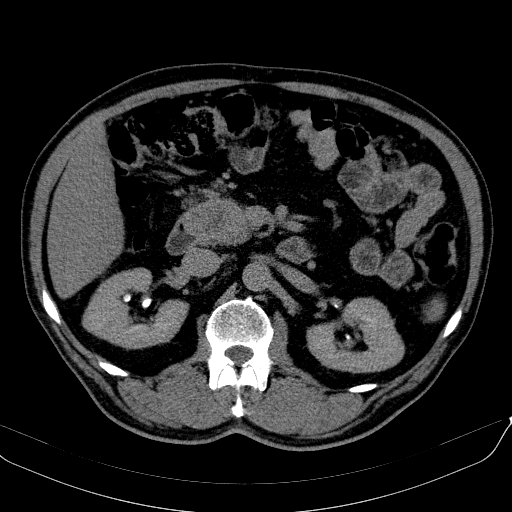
Picture 1: CT, axial slice, soft-tissue window (W 300, L 70).
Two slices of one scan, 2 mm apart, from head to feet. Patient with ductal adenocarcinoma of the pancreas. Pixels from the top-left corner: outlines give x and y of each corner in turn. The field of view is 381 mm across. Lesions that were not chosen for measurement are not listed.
[{"finding": "pancreatic head mass", "details": "2.7 × 2.2 cm, averaging 40 HU", "outline": "<outline>205 204 221 204 229 208 231 218 228 227 218 232 209 232 202 229 197 221 197 210</outline>"}]
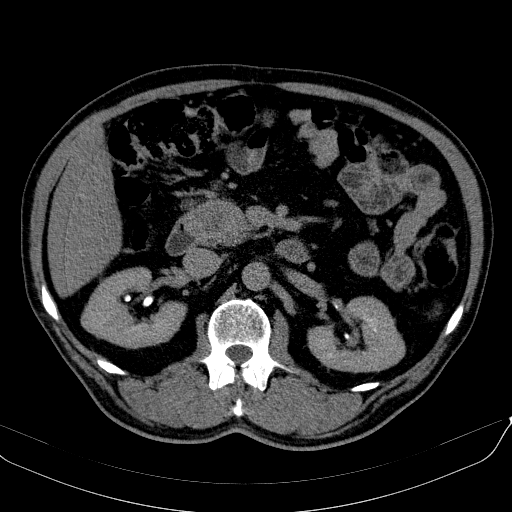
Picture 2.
[{"finding": "pancreatic head mass", "details": "2.3 cm in long axis, averaging 40 HU", "outline": "<outline>206 206 222 206 225 207 228 210 229 215 229 220 225 228 219 231 208 232 204 228 200 219 200 212 201 210</outline>"}]